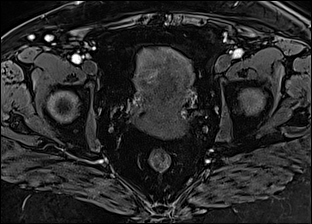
Picture 1: Post-contrast fat-suppressed T1-weighted MRI, axial slice.
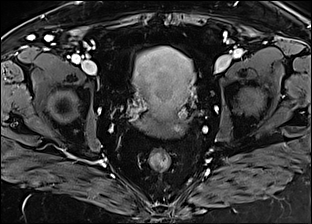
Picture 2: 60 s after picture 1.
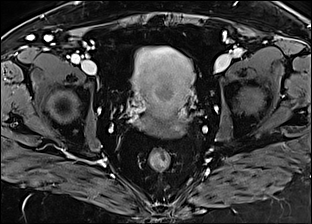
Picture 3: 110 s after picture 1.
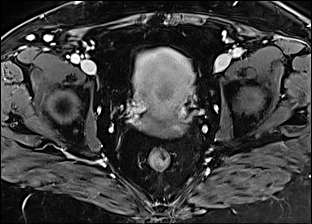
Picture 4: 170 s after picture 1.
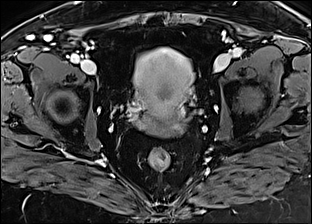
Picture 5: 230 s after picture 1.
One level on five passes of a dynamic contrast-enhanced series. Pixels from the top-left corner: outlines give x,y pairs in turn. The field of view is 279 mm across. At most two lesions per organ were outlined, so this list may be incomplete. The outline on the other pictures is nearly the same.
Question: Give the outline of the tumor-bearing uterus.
Answer: Outline (164,47,175,50,188,59,193,80,174,115,162,121,154,119,148,111,133,77,136,60,142,53), 67 × 54 mm.
Compared with picture 1, the tumor-bearing uterus has a signal of 2.0× on picture 2, 2.1× on picture 3, 2.1× on picture 4 and 2.1× on picture 5.
Pathology of the tumor in the uterus: endometrial carcinoma, endometrioid type.